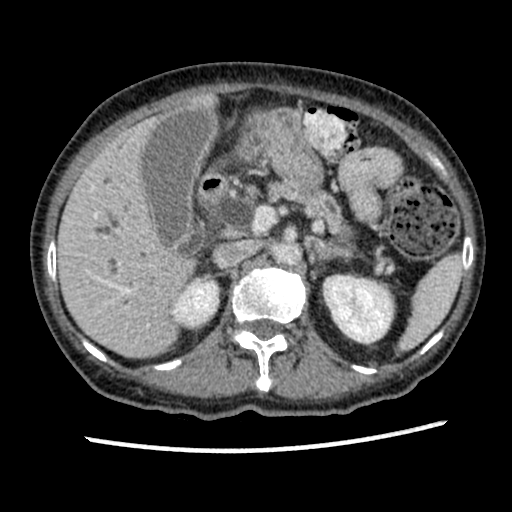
Picture 1: Contrast-enhanced CT, axial slice, soft-tissue window (W 350, L 50).
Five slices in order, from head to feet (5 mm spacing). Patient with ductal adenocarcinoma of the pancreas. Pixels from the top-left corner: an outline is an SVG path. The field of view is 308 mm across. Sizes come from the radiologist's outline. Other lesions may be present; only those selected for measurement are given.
| Finding | Details | Position |
|---|---|---|
| Outlined region along the pancreatic duct (part 1 of 2) | 14 × 6 mm, averaging 55 HU | outline M292 185L304 188L309 190L310 194L309 196L306 197L294 194L290 192L289 186Z |
| Outlined region along the pancreatic duct (part 2 of 2) | 11 × 6 mm | outline M324 200L332 201L337 209L336 213H331L324 207Z |
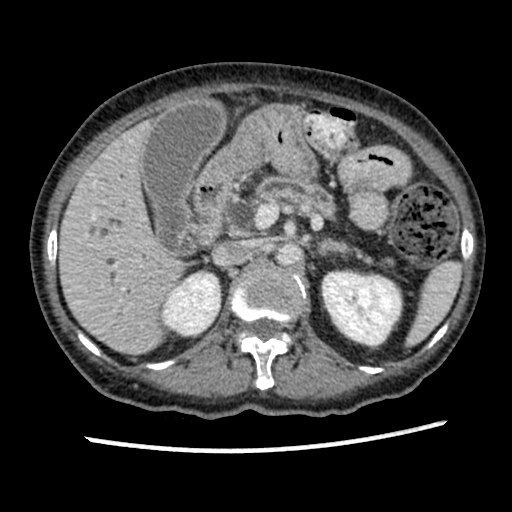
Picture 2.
- Outlined region along the pancreatic duct: 45 × 10 mm, about 35 HU; outline M284 179L310 190H323L330 199L323 203L288 189H279L264 196L257 191L267 181Z
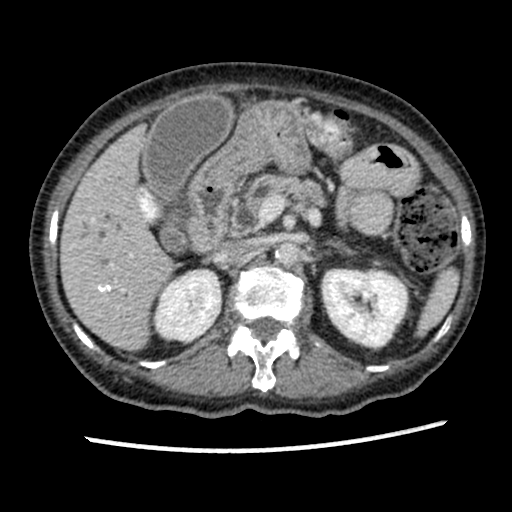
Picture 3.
- Outlined region along the pancreatic duct: 16 × 11 mm, about 25 HU; outline M267 182L273 186V192L264 199L254 200L250 197V192L256 184Z
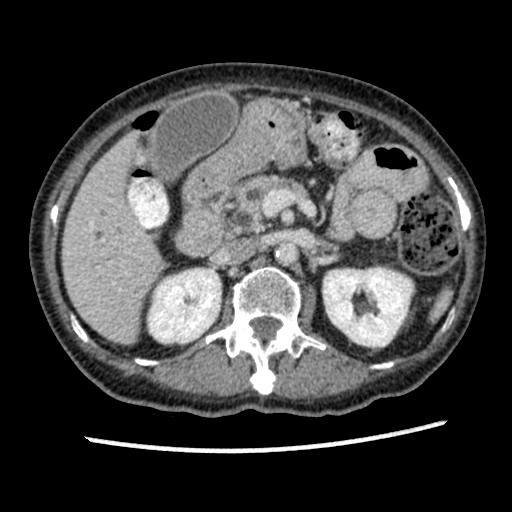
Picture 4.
- Outlined region along the pancreatic duct: 14 × 10 mm, averaging 25 HU; outline M257 186L262 187L265 190V197L264 199L260 201L249 202L245 200L244 197V191L246 189L250 187Z
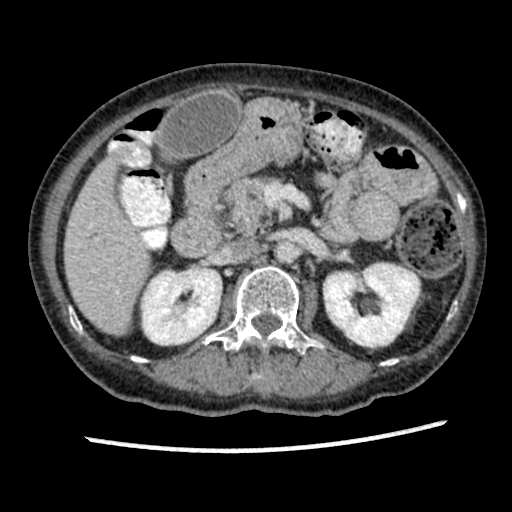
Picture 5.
- Outer part of the outlined region along the pancreatic duct: 9 × 7 mm; outline M247 191H252L257 193L258 199L254 202H249L244 199V194Z